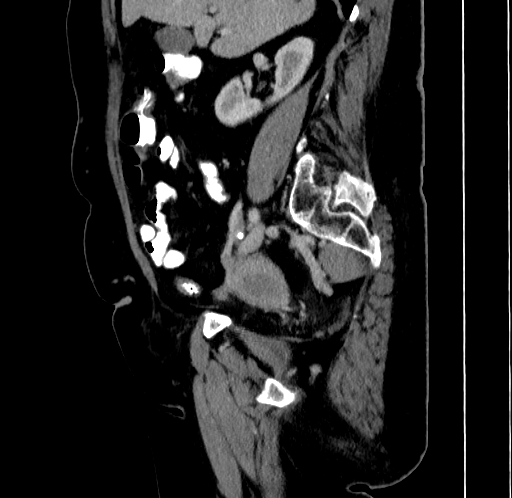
Venous-phase CT, sagittal reformat, soft-tissue window.
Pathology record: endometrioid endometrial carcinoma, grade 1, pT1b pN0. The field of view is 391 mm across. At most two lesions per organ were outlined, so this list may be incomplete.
- Uterus (wall and tumor together): 6.0 cm in long axis